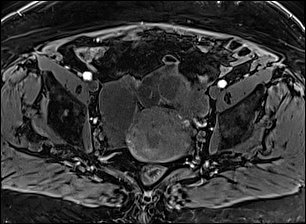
Picture 1: Axial slice of a post-contrast fat-suppressed T1-weighted MRI.
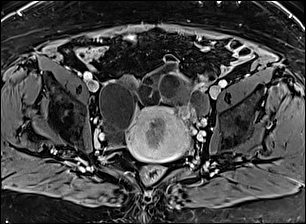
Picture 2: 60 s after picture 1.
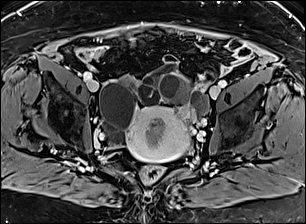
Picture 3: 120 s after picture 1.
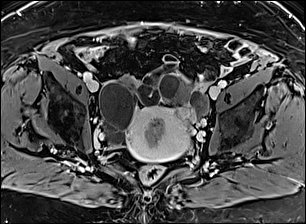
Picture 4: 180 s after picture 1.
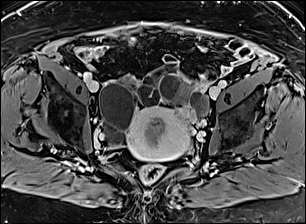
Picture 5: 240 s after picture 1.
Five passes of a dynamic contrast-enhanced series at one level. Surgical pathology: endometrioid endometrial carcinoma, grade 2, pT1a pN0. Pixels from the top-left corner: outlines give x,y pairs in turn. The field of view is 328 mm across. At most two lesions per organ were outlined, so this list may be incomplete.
- Mass in the right ovary: 8.2 cm in long axis; outline (129,73,137,81,134,92,134,110,122,144,114,147,107,144,105,138,99,93,104,82)
- Uterine tumor: 5.0 × 4.1 cm; outline (155,111,177,127,179,137,174,144,154,155,145,156,139,151,137,144,145,116,149,112)
- Left ovarian lesion: 8.2 × 4.6 cm; outline (178,63,185,77,196,82,197,90,208,96,209,108,206,117,199,118,184,106,177,108,161,103,146,107,139,100,136,90,146,73,165,64)